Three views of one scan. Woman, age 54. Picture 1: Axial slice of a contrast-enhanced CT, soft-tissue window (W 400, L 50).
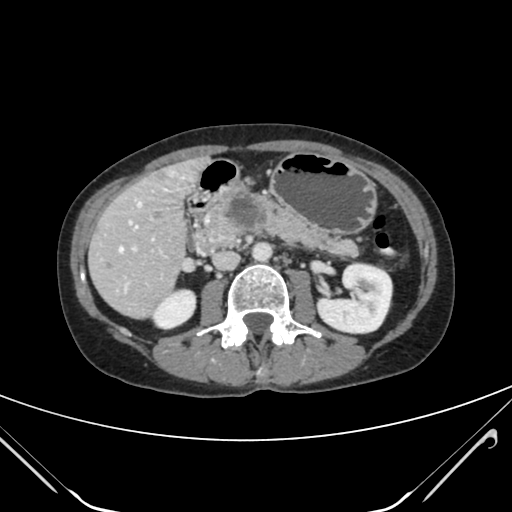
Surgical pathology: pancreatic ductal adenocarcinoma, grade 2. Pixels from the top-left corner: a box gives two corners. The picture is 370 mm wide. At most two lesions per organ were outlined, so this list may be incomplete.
[{"finding": "tumor in the head of the pancreas", "details": "3.4 × 2.9 cm, mean 45 HU", "box": "x1=223 y1=189 x2=268 y2=230"}]
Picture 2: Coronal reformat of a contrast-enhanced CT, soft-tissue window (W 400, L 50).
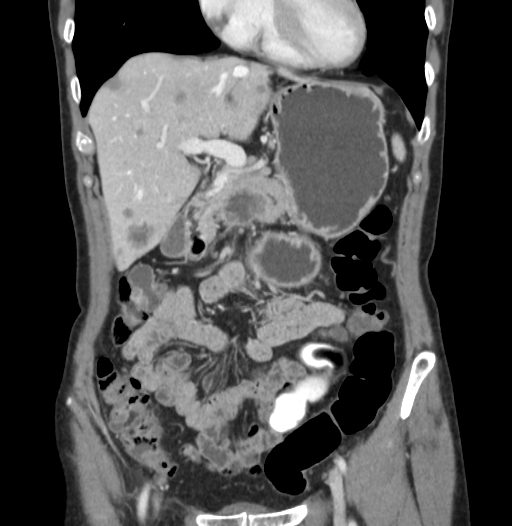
[{"finding": "tumor in the head of the pancreas", "details": "3.4 × 2.7 cm, about 40 HU", "box": "x1=223 y1=188 x2=267 y2=222"}]
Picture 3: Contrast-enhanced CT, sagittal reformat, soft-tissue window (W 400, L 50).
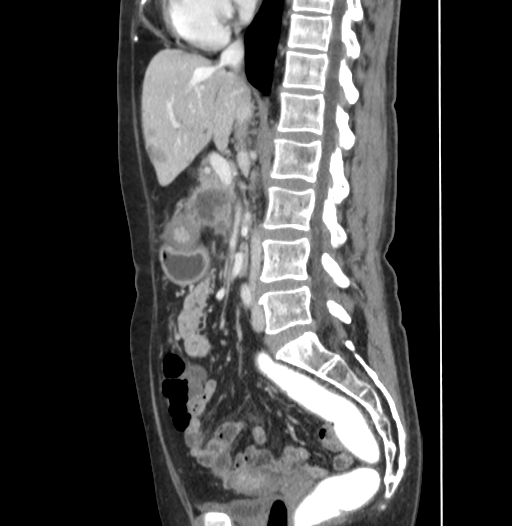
[{"finding": "tumor in the head of the pancreas", "details": "3.1 × 2.8 cm, about 40 HU", "box": "x1=189 y1=188 x2=230 y2=222"}]
Whole tumor in the head of the pancreas: 3.5 × 2.9 cm across and 2.5 cm from top to bottom; volume about 13 mL.